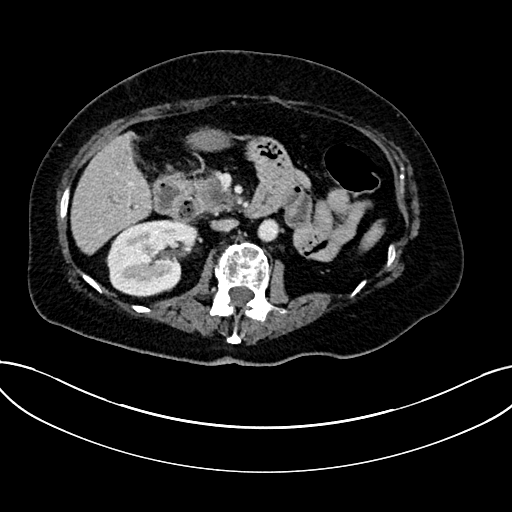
Contrast-enhanced CT, axial slice, soft-tissue window (W 350, L 50).
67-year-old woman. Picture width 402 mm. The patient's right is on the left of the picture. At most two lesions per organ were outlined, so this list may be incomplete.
Pancreatic mass: 24 × 23 mm.